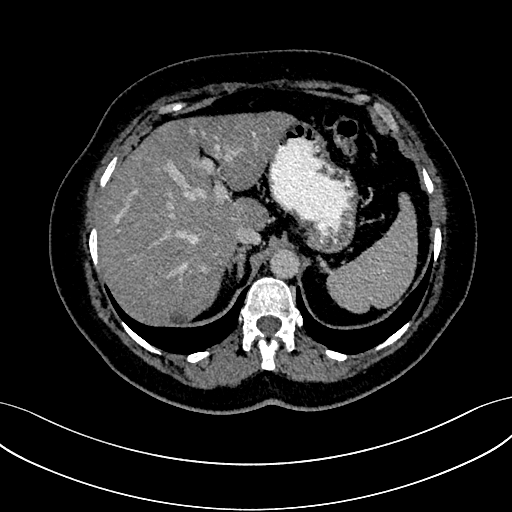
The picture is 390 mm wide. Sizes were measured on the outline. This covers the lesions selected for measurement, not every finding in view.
A lesion in the liver is seen (1.6 × 1.1 cm).
Venous-phase CT, axial slice, soft-tissue window.